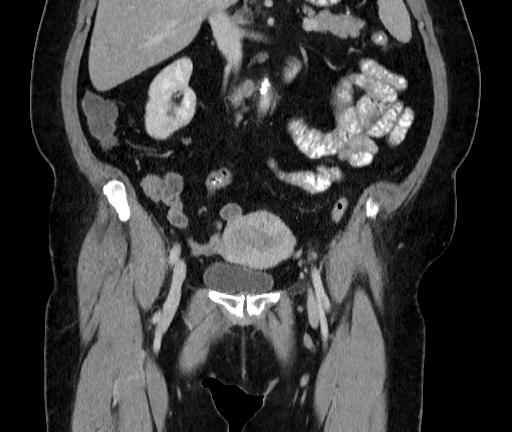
Contrast-enhanced CT (venous phase), coronal reformat, soft-tissue window.
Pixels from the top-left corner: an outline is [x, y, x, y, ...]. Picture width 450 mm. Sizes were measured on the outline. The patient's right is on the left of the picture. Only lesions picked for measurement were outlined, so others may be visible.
The picture shows a para-aortic lymph node, 16 × 12 mm; outline [246, 79, 251, 79, 255, 84, 255, 88, 249, 96, 245, 96, 245, 92, 241, 88]. The uterus (wall and tumor together) is seen (68 × 52 mm); outline [264, 210, 277, 215, 296, 239, 293, 250, 287, 258, 271, 267, 258, 269, 231, 262, 221, 255, 222, 237, 226, 224, 242, 215].
Tissue diagnosis of the tumor in the uterus: endometrioid adenocarcinoma of the endometrium.